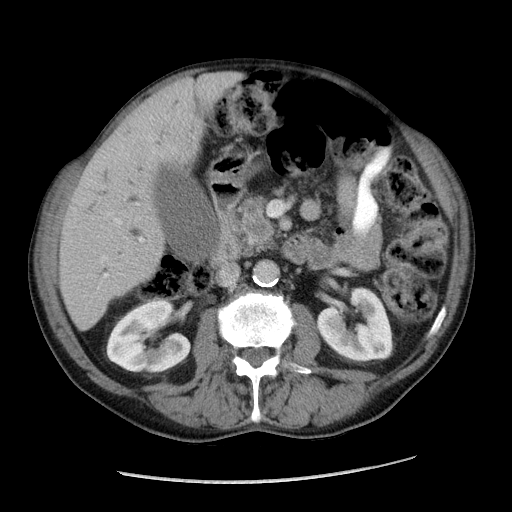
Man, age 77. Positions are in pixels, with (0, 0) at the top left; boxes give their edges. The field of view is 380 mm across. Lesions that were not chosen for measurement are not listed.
- Tumor in the head of the pancreas: 1.8 × 1.0 cm; box (left=247, top=223, right=269, bottom=236)
Tissue diagnosis of the tumor in the head of the pancreas: ductal adenocarcinoma of the pancreas.
Contrast-enhanced CT, axial slice, soft-tissue window.